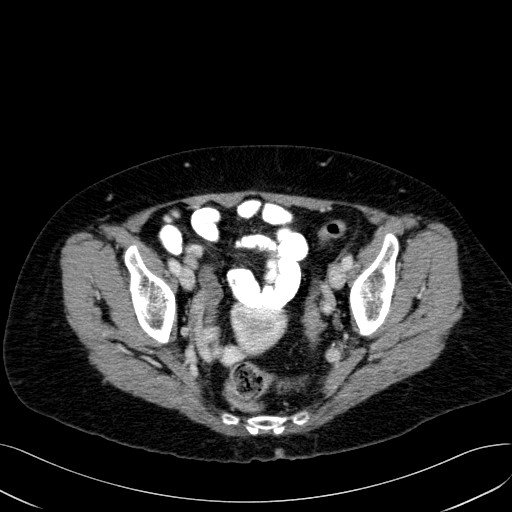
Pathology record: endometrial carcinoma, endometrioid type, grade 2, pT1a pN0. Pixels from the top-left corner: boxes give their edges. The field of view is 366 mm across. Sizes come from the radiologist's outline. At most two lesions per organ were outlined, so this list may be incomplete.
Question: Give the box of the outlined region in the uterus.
Answer: Box (left=229, top=304, right=286, bottom=355), 4.2 × 3.3 cm.
Axial slice of a CT, soft-tissue window (W 350, L 50).